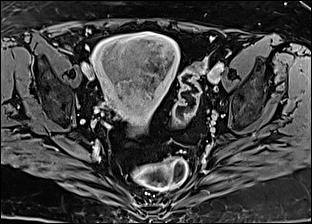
Picture 1: Post-contrast fat-suppressed T1-weighted MRI, axial slice.
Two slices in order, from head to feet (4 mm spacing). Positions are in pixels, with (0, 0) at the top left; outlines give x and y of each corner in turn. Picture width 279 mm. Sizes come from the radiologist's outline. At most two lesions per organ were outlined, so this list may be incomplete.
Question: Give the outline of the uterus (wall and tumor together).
Answer: <outline>134 32 151 32 171 38 177 46 179 55 175 73 149 119 148 128 142 134 129 132 125 120 106 100 95 74 92 52 97 42 104 38</outline>, 93 mm in long axis.
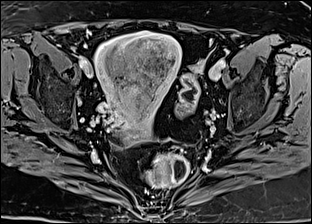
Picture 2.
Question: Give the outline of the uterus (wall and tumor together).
Answer: <outline>149 31 175 39 181 56 177 72 153 118 149 134 138 140 129 138 120 115 107 100 93 59 100 43 109 39</outline>, 98 × 77 mm.
Tissue diagnosis of the tumor in the uterus: endometrioid endometrial carcinoma.